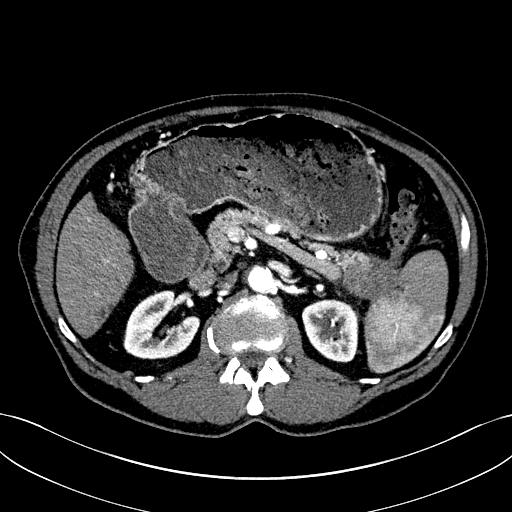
Picture 1: Contrast-enhanced CT (arterial phase), axial slice, soft-tissue window (W 300, L 70).
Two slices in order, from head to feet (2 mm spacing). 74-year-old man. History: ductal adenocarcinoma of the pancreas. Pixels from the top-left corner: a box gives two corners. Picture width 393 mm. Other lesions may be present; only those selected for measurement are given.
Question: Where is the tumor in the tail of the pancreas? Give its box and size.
Answer: Box x1=346 y1=257 x2=397 y2=299, 43 × 34 mm.
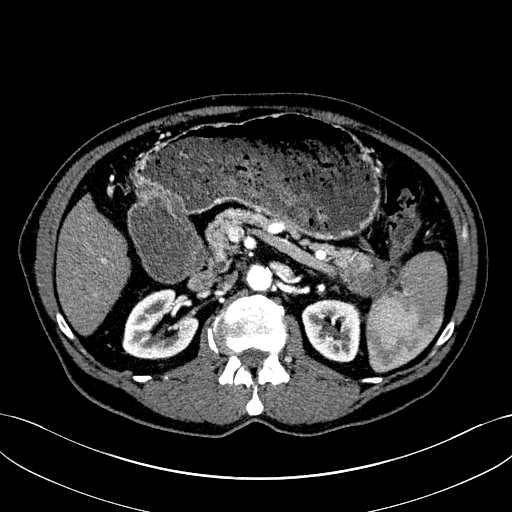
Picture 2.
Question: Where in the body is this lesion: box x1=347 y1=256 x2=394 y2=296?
Answer: Tumor in the tail of the pancreas, 42 mm in long axis.